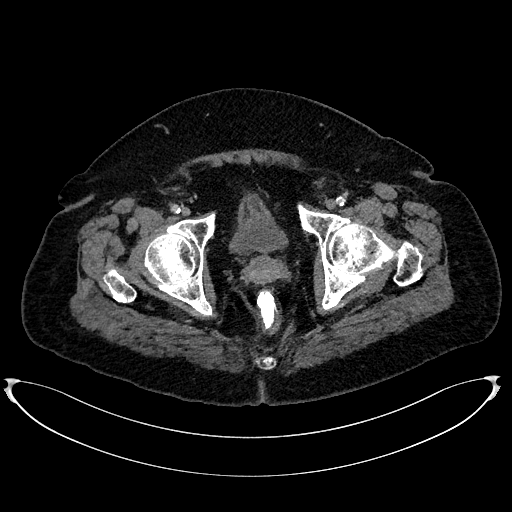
TECHNIQUE: Axial slice of a venous-phase CT, soft-tissue window.
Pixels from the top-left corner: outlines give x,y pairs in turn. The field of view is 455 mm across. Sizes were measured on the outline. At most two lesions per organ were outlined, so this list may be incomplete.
FINDINGS: The picture shows the tumor-bearing uterus, 40 × 26 mm; outline (259,255,267,255,279,261,285,269,285,274,282,278,267,283,248,283,242,280,241,275,250,259).
IMPRESSION: Pathology of the tumor in the uterus: endometrioid adenocarcinoma of the endometrium.